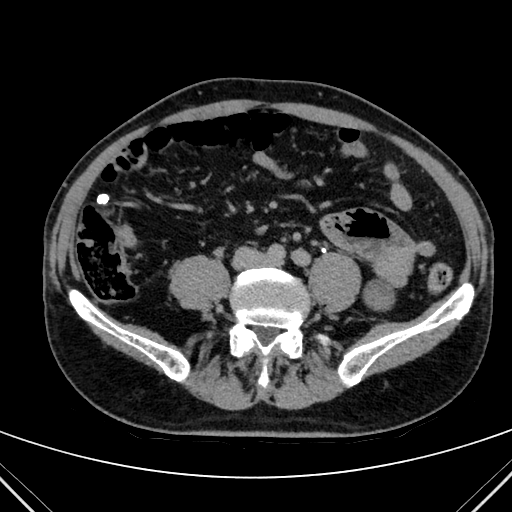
Picture 1: Contrast-enhanced CT (delayed phase), axial slice, soft-tissue window (W 350, L 50).
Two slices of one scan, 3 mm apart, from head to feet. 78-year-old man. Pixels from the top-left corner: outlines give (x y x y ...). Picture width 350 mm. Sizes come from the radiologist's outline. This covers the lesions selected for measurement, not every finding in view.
- Left renal mass: 24 mm in long axis, averaging 40 HU; outline (375 279 384 280 389 283 394 290 395 299 393 305 389 309 382 311 376 310 370 308 365 304 363 299 363 291 365 285 371 280)
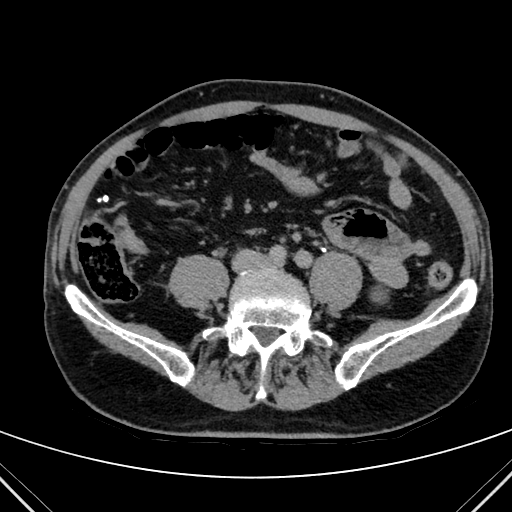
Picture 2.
- Edge of the left renal mass: 16 × 15 mm; outline (376 284 380 284 387 287 390 294 387 302 381 305 373 304 369 297 370 288 372 285)
Pathology of the left renal mass: renal cell carcinoma of the clear cell type.